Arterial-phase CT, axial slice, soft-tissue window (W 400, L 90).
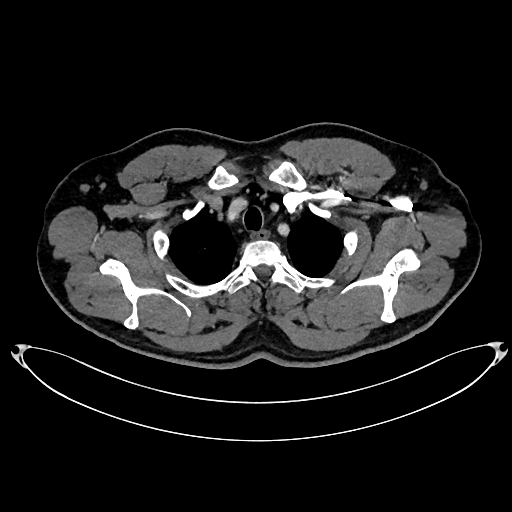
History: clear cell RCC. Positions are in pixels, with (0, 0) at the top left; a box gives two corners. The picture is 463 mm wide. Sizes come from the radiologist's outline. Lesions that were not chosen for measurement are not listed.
- Small part of the axillary lymph node: box x1=403 y1=185 x2=406 y2=188